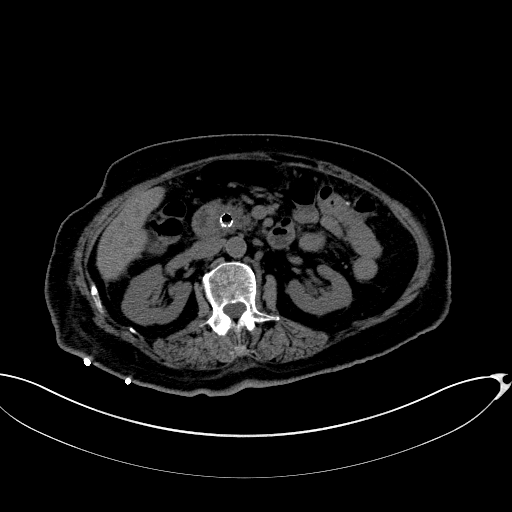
Picture 1: Axial slice of a CT without IV contrast, soft-tissue window, mean of 3 thin slices.
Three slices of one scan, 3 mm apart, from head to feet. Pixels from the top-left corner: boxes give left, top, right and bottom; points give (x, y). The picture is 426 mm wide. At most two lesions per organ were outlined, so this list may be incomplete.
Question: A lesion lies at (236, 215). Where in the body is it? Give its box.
Answer: Mass in the pancreas, 18 × 13 mm; <box>232 206 249 226</box>.
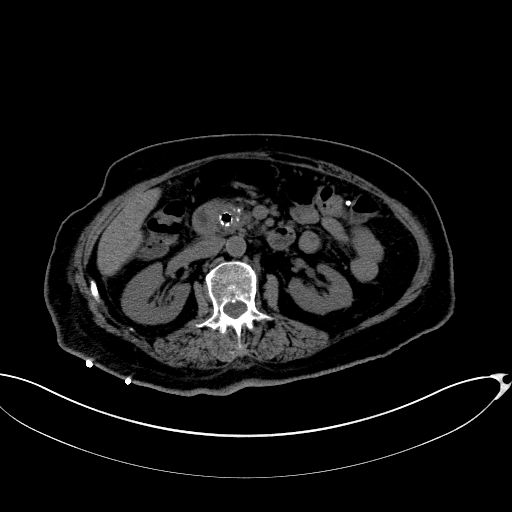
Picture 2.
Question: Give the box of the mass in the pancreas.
Answer: <box>231 206 251 224</box>, 20 × 13 mm.
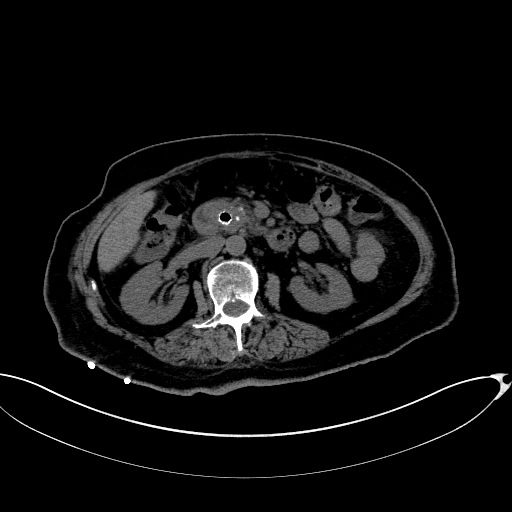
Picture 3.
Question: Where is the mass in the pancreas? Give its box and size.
Answer: <box>229 205 247 226</box>, 19 × 14 mm.